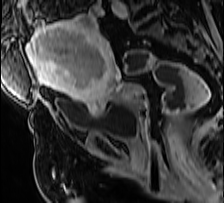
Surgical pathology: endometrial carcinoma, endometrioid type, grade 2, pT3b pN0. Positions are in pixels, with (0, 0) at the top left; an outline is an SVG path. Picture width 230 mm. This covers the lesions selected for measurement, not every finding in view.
[{"finding": "uterus with the tumor inside it", "details": "14.4 × 9.0 cm", "outline": "M84 12L93 14L100 34L109 43L123 81L136 82L144 88L149 110H131L108 101L104 116L93 118L85 103L76 102L65 94L39 83L30 60L33 56L30 39L35 28L59 20H71Z"}]
Post-contrast fat-suppressed T1-weighted MRI, sagittal reformat.